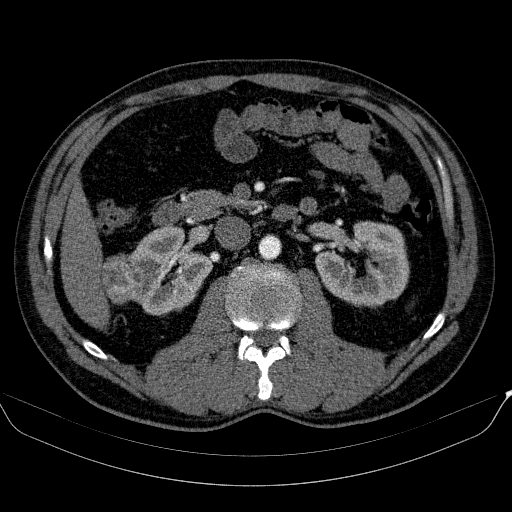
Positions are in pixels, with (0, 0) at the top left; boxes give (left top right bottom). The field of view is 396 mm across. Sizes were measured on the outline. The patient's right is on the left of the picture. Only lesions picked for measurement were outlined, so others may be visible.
- Mass in the right kidney: 38 × 35 mm; box (101 254 147 302)
The mass in the right kidney proved to be clear cell RCC.
Contrast-enhanced CT (arterial phase), axial slice, soft-tissue window.